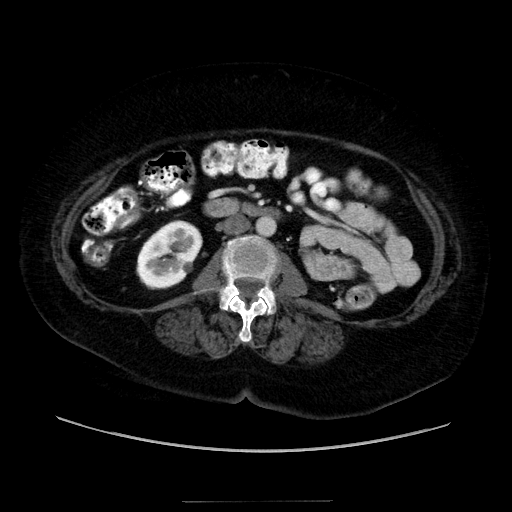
Picture 1: CT, axial slice, soft-tissue window (W 450, L 110).
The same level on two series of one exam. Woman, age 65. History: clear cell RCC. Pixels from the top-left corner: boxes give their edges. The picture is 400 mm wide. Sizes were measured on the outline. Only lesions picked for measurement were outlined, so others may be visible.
Selected for measurement: A lesion in the right kidney is seen (10 × 10 mm, about 45 HU); box (left=182, top=261, right=193, bottom=272).
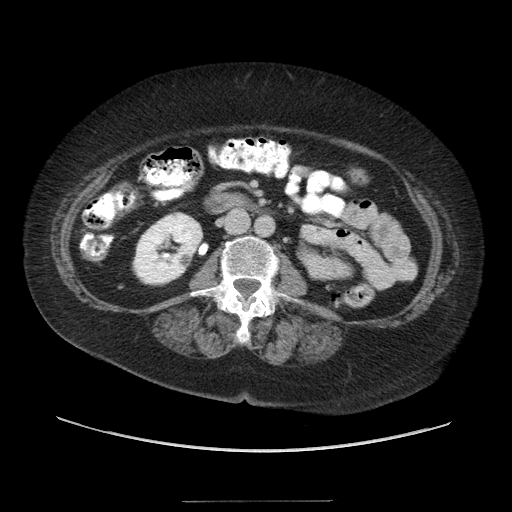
Picture 2: Axial slice of a contrast-enhanced CT, soft-tissue window (W 400, L 40).
The picture shows a lesion in the right kidney, 12 × 10 mm, averaging 50 HU; box (left=179, top=253, right=191, bottom=266).
The lesion in the right kidney measures 45 HU on picture 1 and 50 HU on picture 2.